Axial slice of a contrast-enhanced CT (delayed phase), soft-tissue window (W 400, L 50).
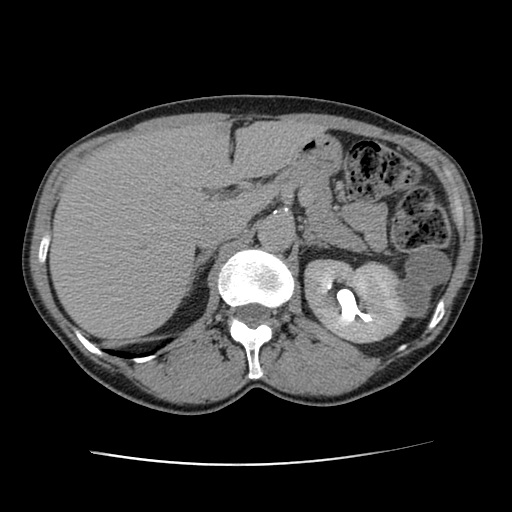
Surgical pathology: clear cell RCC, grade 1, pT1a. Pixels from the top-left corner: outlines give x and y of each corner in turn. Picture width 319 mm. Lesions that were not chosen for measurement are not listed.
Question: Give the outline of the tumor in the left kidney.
Answer: <outline>436 250 448 258 451 266 450 276 446 282 431 288 425 314 416 317 407 316 399 312 393 300 395 289 405 278 405 262 416 251</outline>, 46 mm in long axis, about 30 HU.